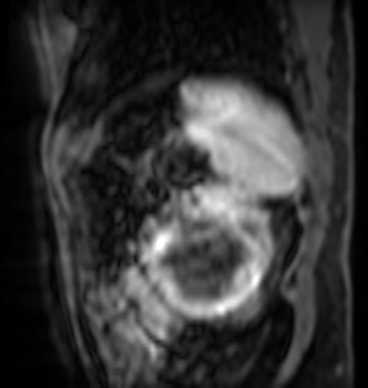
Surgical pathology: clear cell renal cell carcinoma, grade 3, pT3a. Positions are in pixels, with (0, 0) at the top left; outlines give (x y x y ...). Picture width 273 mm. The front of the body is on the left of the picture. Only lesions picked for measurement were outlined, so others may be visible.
[{"finding": "mass in the left kidney", "details": "100 × 96 mm", "outline": "(180 190 193 190 211 202 227 202 232 206 246 206 252 210 265 211 266 219 261 228 271 236 264 244 254 293 209 318 182 318 161 294 145 258 150 244 145 229 147 224 145 219 164 213)"}]
Post-contrast fat-suppressed T1-weighted MRI, sagittal reformat.